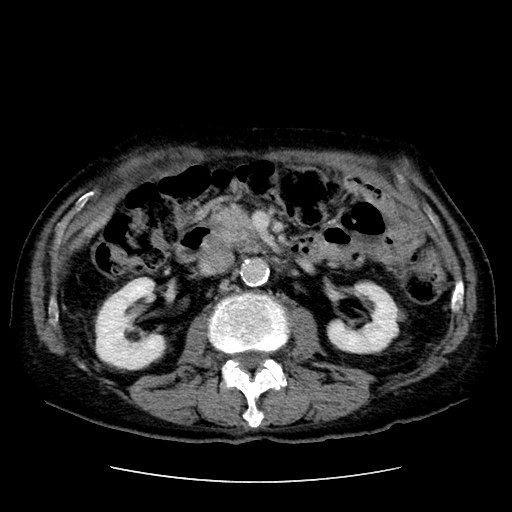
Picture 1: Contrast-enhanced CT (venous phase), axial slice, soft-tissue window (W 300, L 70).
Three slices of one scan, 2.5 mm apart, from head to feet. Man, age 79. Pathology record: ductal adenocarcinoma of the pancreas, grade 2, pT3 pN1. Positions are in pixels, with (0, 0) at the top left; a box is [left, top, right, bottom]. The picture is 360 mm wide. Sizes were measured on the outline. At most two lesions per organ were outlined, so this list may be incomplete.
Selected for measurement: Pancreatic head mass: 2.7 × 2.4 cm, mean 90 HU; box [218, 205, 252, 237].
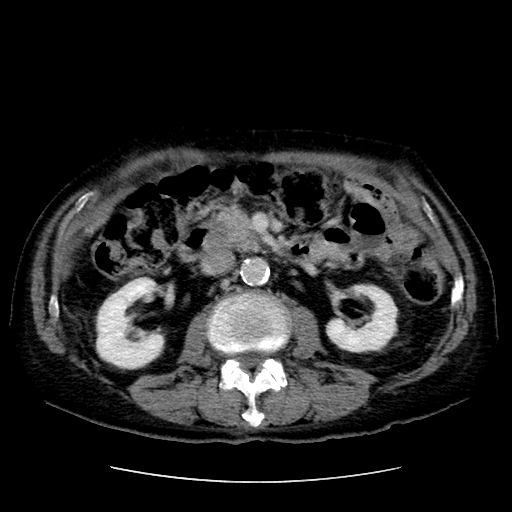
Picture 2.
Outer part of the pancreatic head mass: 1.9 × 1.7 cm; box [225, 210, 251, 233].
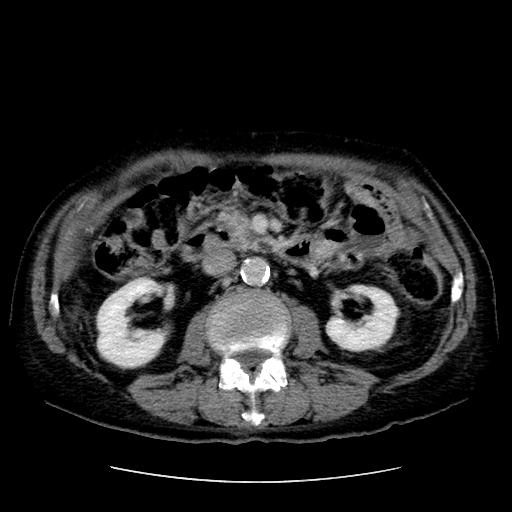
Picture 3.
The outer part of the pancreatic head mass is seen (1.3 × 1.0 cm); box [233, 213, 250, 228].